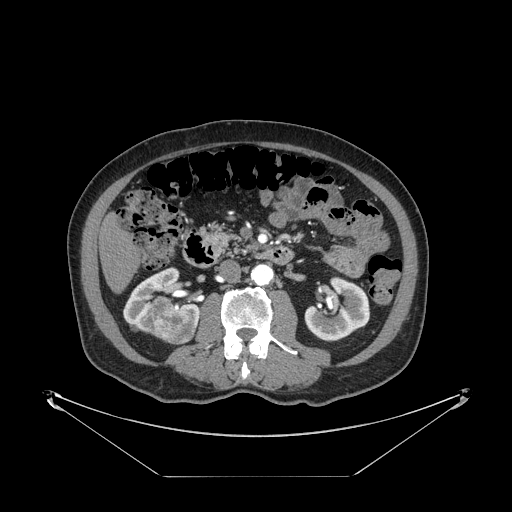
Picture 1: Contrast-enhanced CT, axial slice, soft-tissue window, mean of 5 thin slices.
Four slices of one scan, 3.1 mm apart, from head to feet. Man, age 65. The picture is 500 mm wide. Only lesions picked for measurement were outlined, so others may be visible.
A right renal mass is seen (52 × 34 mm).
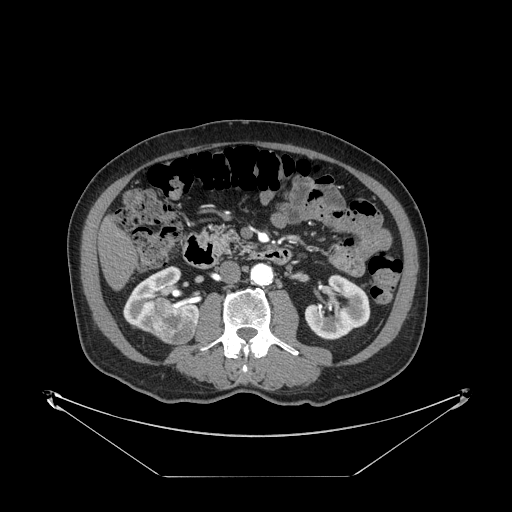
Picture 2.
A right renal mass is seen (50 mm in long axis).
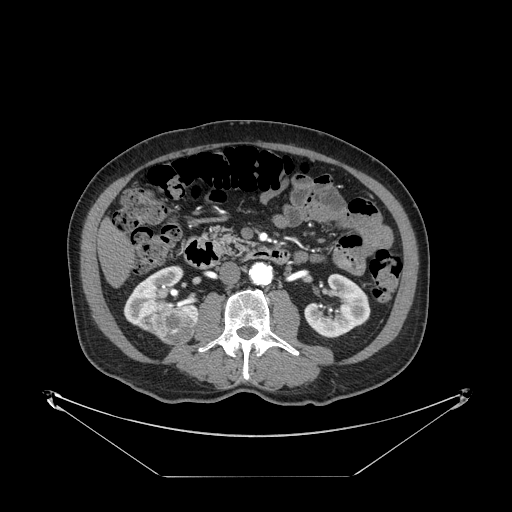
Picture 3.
Right renal mass: 48 mm in long axis.
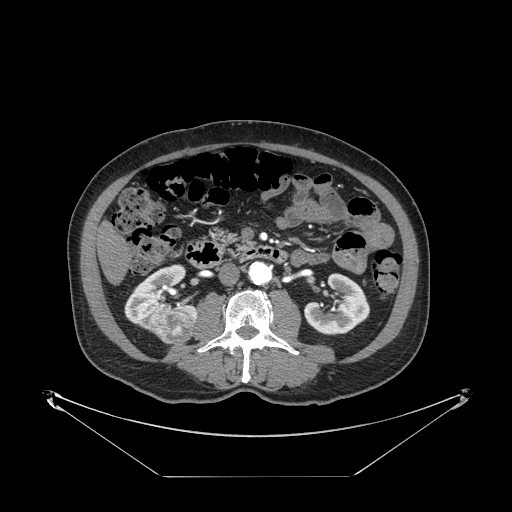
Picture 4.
A right renal mass is seen (42 × 34 mm).
Tissue diagnosis of the right renal mass: clear cell RCC.